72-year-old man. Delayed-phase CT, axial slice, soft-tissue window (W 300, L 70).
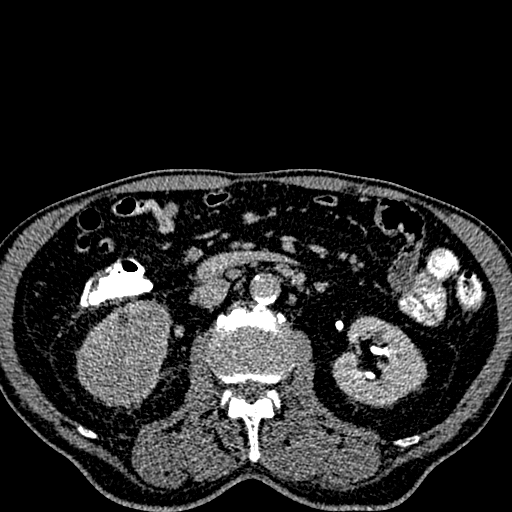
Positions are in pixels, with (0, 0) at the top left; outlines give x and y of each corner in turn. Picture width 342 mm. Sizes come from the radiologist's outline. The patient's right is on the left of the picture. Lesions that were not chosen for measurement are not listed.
- Region outlined for the tumor in the right kidney: 7.7 cm in long axis, about 75 HU; <outline>134 301 158 303 168 311 170 326 163 363 153 388 142 401 127 407 110 406 95 400 82 386 78 373 77 354 82 342 100 320 120 307</outline>
Tissue diagnosis of the tumor in the right kidney: renal cell carcinoma of the clear cell type.